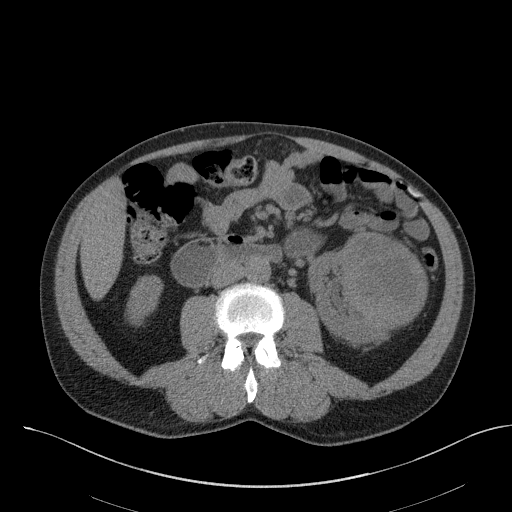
Picture 1: CT without IV contrast, axial slice, soft-tissue window (W 400, L 40).
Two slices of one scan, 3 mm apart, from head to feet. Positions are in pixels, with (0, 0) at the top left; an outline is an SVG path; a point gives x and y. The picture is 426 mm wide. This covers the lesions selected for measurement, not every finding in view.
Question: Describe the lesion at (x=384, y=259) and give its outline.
Answer: Left renal mass, 85 × 69 mm, mean 25 HU; outline M360 233L385 236L408 249L418 260L426 279V295L419 311L405 323L383 328L366 320L346 304L342 289L340 255L352 236Z.
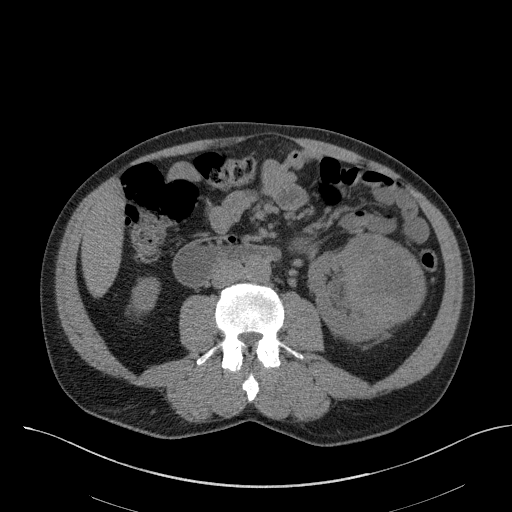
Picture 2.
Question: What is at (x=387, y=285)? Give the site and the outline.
Answer: Left renal mass, 82 × 68 mm, averaging 25 HU; outline M368 233L382 236L400 245L415 258L424 277L425 290L421 305L409 317L396 324L383 326L365 318L348 305L340 255L349 239L356 235Z.
The left renal mass proved to be clear cell renal cell carcinoma.